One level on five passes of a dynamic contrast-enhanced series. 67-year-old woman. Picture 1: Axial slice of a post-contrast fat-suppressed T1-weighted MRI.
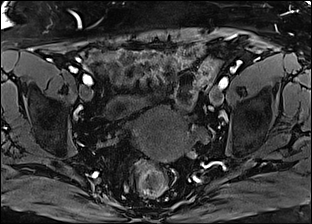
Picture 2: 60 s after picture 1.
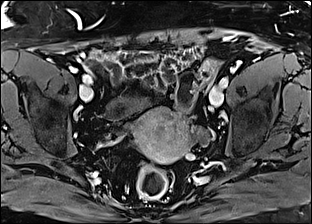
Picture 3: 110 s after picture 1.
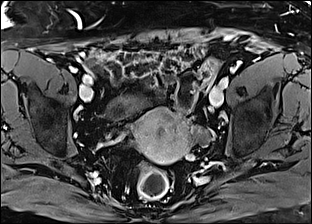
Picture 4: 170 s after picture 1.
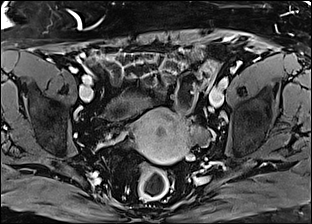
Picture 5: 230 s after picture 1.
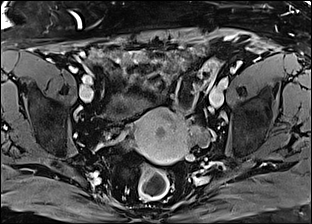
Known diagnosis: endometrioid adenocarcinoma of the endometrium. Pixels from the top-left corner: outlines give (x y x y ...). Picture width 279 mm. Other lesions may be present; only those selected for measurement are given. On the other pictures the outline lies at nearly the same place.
- Tumor-bearing uterus: 5.3 cm in long axis; outline (158 107 165 107 175 112 184 121 189 137 188 150 184 157 164 164 146 158 136 143 134 134 138 119 148 111)
Signal of the tumor-bearing uterus, relative to picture 1: 1.9× on picture 2, 2.0× on picture 3, 2.1× on picture 4 and 2.1× on picture 5.